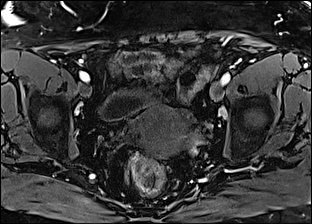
Picture 1: Axial slice of a post-contrast fat-suppressed T1-weighted MRI.
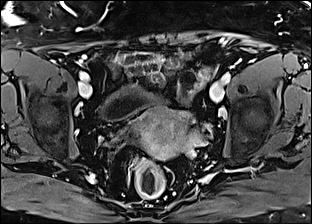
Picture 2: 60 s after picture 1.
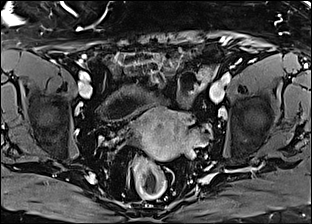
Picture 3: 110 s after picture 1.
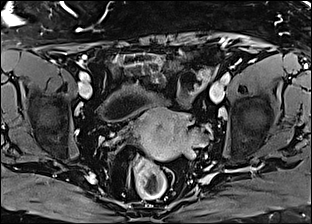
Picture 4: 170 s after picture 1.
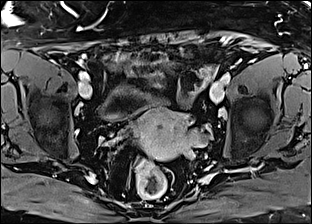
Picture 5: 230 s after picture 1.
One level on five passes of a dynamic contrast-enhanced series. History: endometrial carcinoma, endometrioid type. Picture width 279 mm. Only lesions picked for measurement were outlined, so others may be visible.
The picture shows the uterus (wall and tumor together), 50 × 42 mm.
Signal of the uterus (wall and tumor together), relative to picture 1: 1.9× on picture 2, 2.0× on picture 3, 2.1× on picture 4 and 2.1× on picture 5.